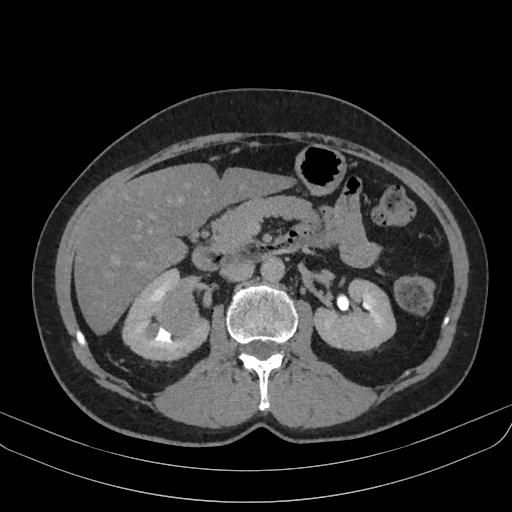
Picture 1: Axial slice of a contrast-enhanced CT (delayed phase), soft-tissue window.
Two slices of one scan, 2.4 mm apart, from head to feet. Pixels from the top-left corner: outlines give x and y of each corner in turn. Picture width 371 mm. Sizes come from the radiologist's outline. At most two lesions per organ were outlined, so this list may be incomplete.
FINDINGS: The picture shows a right renal mass, 4.1 cm in long axis; <outline>179 280 184 280 189 284 199 318 195 330 185 335 175 335 167 331 158 322 156 314 157 305 164 292</outline>.
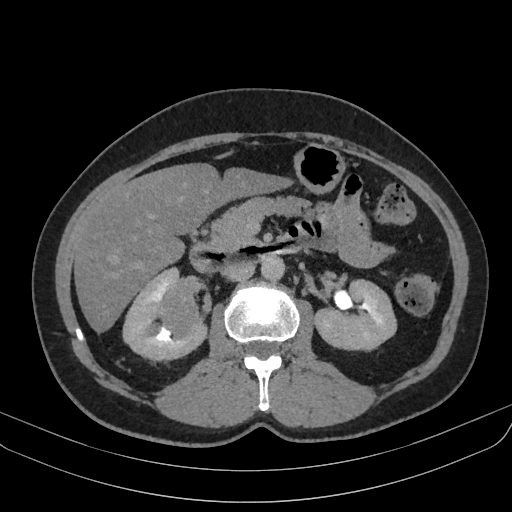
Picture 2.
FINDINGS: The picture shows a right renal mass, 4.0 cm in long axis; <outline>182 280 188 282 191 288 198 319 191 331 179 335 165 328 160 318 158 306 164 290 173 282</outline>.